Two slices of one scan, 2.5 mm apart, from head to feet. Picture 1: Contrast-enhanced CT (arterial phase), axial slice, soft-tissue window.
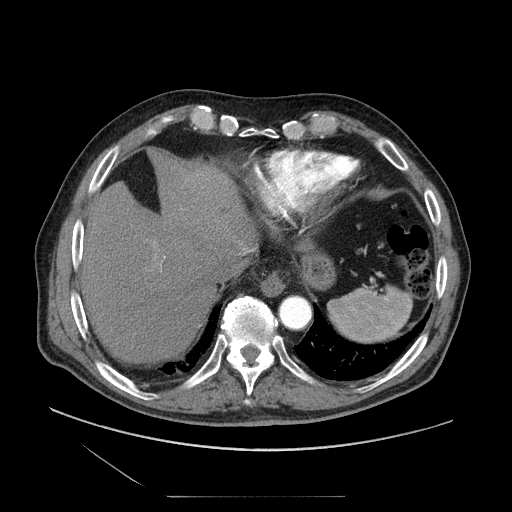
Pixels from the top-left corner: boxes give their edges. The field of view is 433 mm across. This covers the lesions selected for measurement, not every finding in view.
- Edge of the hepatic lesion: 1.0 × 0.8 cm; box (left=226, top=179, right=235, bottom=189)
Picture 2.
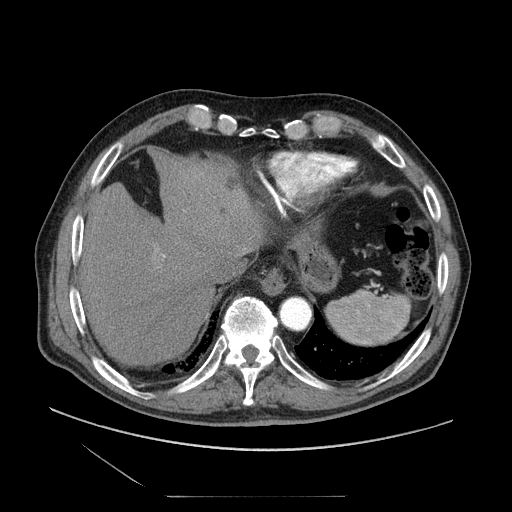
- Hepatic lesion: 1.4 cm in long axis; box (left=224, top=176, right=238, bottom=191)